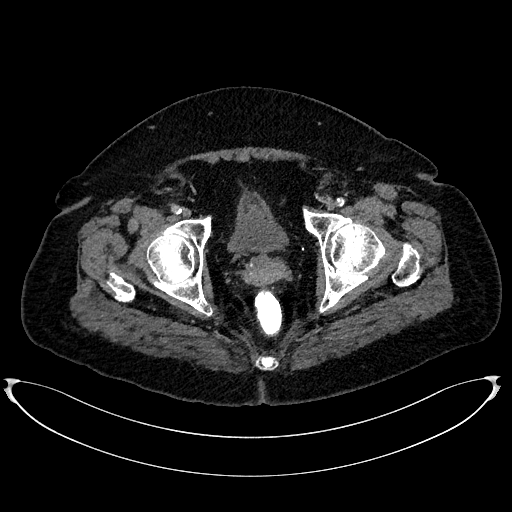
Axial slice of a contrast-enhanced CT (venous phase), soft-tissue window (W 360, L 60).
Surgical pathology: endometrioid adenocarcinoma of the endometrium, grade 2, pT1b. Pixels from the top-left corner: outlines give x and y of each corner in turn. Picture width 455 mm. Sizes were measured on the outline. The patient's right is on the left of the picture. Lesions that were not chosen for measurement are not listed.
The picture shows the tumor-bearing uterus, 4.2 × 2.8 cm, averaging 55 HU; <outline>266 254 281 261 285 266 285 277 266 285 248 284 242 281 240 277 241 270 249 260 257 255</outline>.